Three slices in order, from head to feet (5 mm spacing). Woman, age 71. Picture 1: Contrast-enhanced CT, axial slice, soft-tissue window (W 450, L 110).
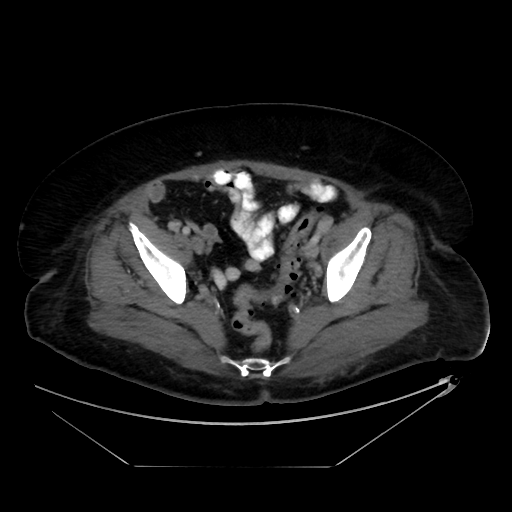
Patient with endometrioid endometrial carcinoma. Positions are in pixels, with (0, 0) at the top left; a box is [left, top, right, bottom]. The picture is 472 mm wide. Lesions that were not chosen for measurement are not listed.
Measured lesion:
- Pelvic lymph node: 1.5 × 0.8 cm; box [313, 262, 322, 277]
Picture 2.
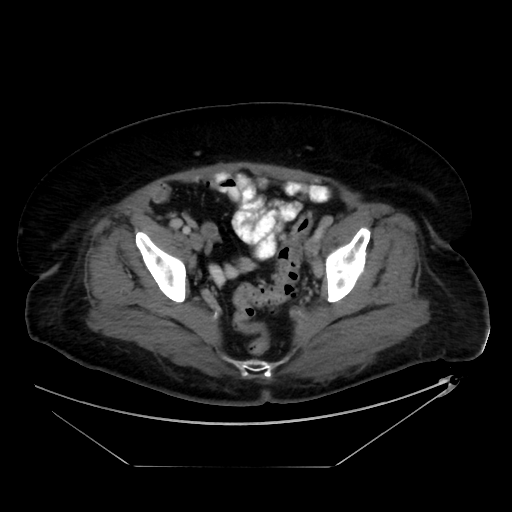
- Pelvic lymph node: 1.9 × 1.1 cm; box [311, 258, 324, 277]
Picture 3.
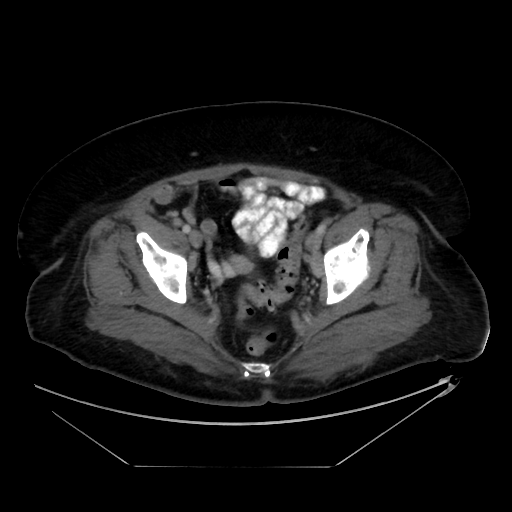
- Pelvic lymph node: 1.1 cm in short axis; box [310, 260, 323, 277]